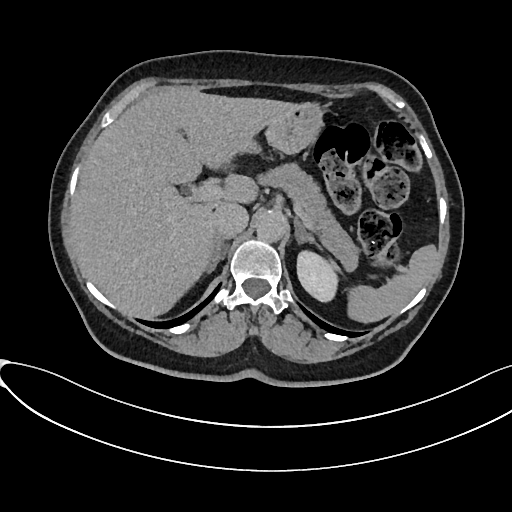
Picture 1: Axial slice of a delayed-phase CT, soft-tissue window (W 400, L 50).
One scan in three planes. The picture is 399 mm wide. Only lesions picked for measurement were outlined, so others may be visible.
Measured lesion:
- Lesion in the left adrenal gland: 14 × 10 mm, mean 40 HU
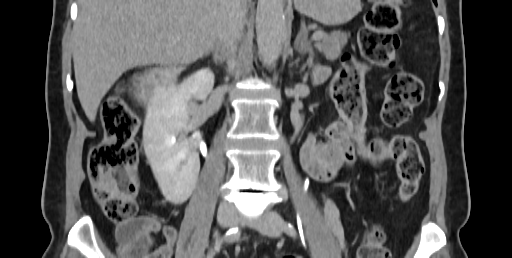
Picture 2: Contrast-enhanced CT (delayed phase), coronal reformat, soft-tissue window (W 400, L 50).
| Finding | Details |
|---|---|
| Edge of the tumor in the right kidney (part 1 of 2) | 12 × 3 mm |
| Edge of the tumor in the right kidney (part 2 of 2) | 45 × 19 mm |
| Lesion in the left adrenal gland | 19 mm in long axis, mean 35 HU |
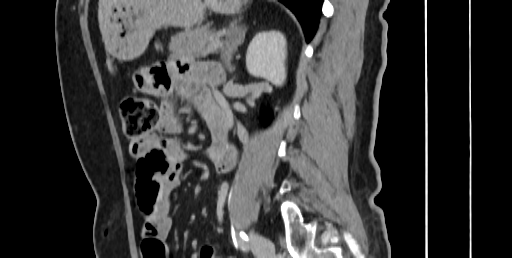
Picture 3: Sagittal reformat of a contrast-enhanced CT (delayed phase), soft-tissue window (W 400, L 50).
- Lesion in the left adrenal gland: 26 × 13 mm, mean 40 HU
Whole lesion in the left adrenal gland: 15 × 10 × 21 mm (long axis, short axis, height); volume about 1.7 mL.